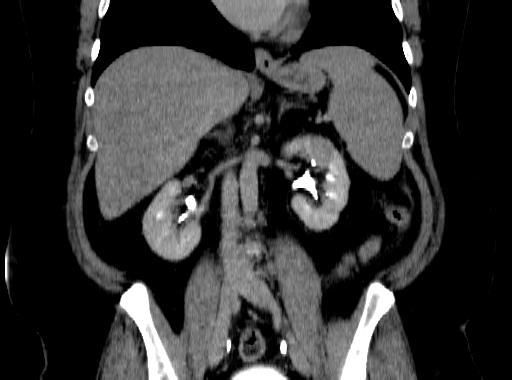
Contrast-enhanced CT, coronal reformat, soft-tissue window (W 300, L 70).
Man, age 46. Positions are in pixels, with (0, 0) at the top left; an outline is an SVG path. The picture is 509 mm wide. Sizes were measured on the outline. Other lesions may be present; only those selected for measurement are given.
- Mass in the left kidney: 29 × 23 mm, about 75 HU; outline M316 139H322L331 145L335 155L333 161L327 165H318L310 155L311 146Z
Pathology of the mass in the left kidney: renal cell carcinoma of the clear cell type.